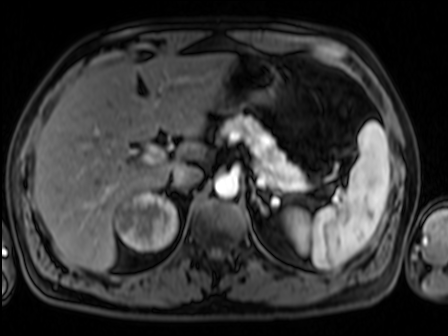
Picture 1: Axial slice of a post-contrast fat-suppressed T1-weighted MRI.
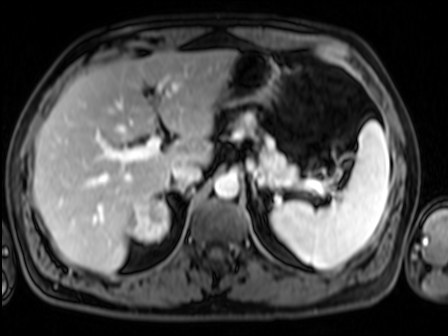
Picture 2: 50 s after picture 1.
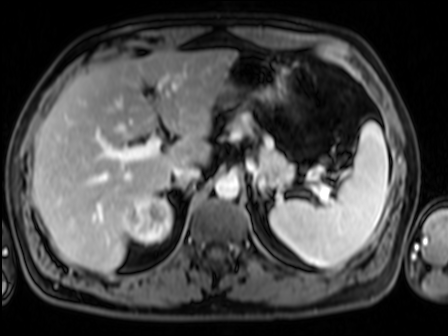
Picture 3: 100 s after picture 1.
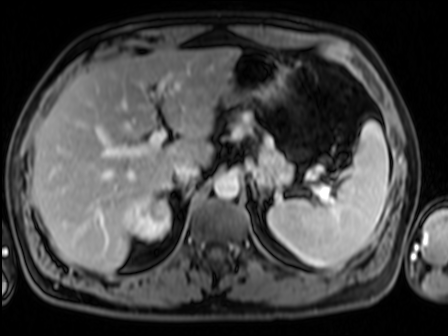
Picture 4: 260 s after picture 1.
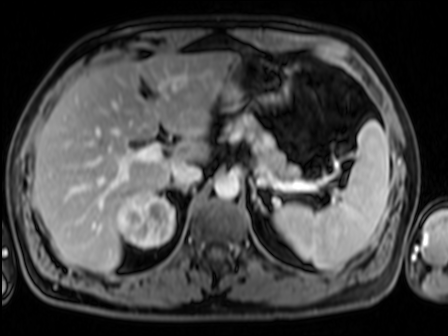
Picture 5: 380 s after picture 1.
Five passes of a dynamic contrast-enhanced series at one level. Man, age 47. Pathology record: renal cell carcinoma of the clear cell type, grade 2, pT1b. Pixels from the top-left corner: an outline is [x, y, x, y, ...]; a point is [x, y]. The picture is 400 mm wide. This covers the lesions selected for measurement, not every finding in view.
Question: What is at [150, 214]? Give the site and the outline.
Answer: Mass in the right kidney, 54 × 48 mm; outline [151, 193, 172, 206, 174, 213, 172, 235, 158, 246, 142, 247, 124, 237, 118, 226, 118, 212, 121, 204, 135, 194].